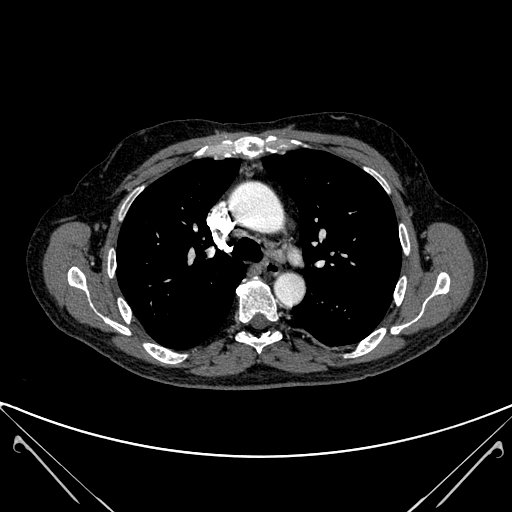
TECHNIQUE: Axial slice of a contrast-enhanced CT through the chest, soft-tissue window (W 400, L 90).
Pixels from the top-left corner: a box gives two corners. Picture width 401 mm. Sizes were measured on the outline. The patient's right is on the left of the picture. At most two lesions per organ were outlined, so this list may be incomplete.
FINDINGS: Mediastinal lymph node: 9 mm in short axis; box x1=265 y1=249 x2=286 y2=262.